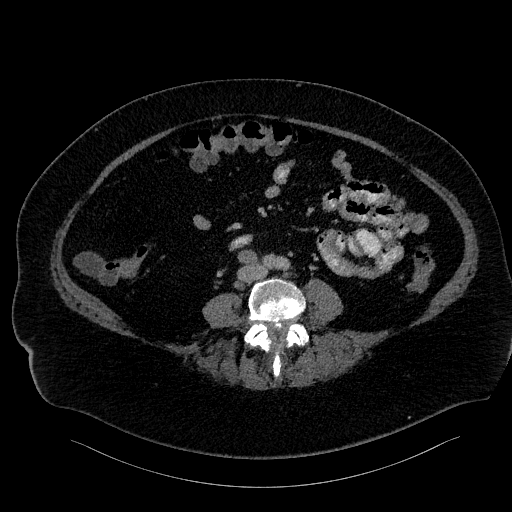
Picture 1: Axial slice of a CT, soft-tissue window (W 400, L 90).
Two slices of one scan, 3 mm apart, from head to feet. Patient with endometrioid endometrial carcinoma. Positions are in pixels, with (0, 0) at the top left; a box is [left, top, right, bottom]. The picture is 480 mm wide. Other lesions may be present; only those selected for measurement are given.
FINDINGS: A retroperitoneal lymph node is seen (20 × 14 mm, about 60 HU); box [237, 249, 257, 263].
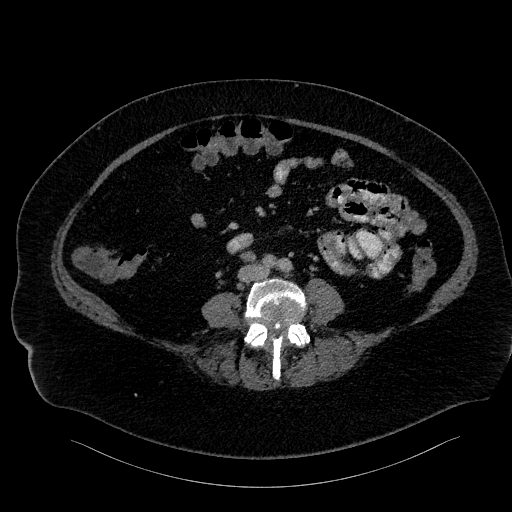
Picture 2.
FINDINGS: Retroperitoneal lymph node: 10 mm in short axis, about 60 HU; box [240, 251, 256, 261].